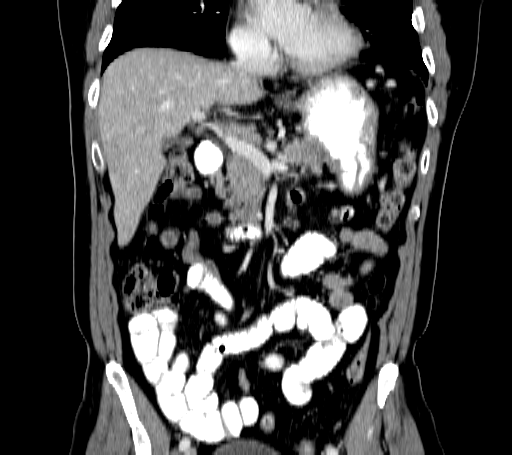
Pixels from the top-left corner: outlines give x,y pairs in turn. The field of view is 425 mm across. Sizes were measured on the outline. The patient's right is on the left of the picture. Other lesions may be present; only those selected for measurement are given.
- Pancreatic mass: 31 × 29 mm, mean 85 HU; outline (300,137,305,137,322,149,324,156,315,168,304,172,302,171,304,167,302,163,295,161,288,153,292,150,295,142)
The pancreatic mass proved to be pancreatic ductal adenocarcinoma.
Coronal reformat of a CT, soft-tissue window (W 300, L 70).